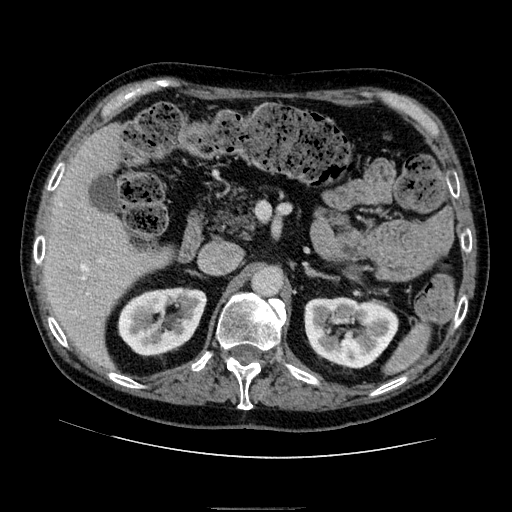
Picture 1: Axial slice of a venous-phase CT, soft-tissue window.
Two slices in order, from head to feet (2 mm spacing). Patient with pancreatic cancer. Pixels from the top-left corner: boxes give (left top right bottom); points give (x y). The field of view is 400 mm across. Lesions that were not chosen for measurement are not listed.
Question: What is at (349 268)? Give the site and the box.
Answer: Outer part of the tumor in the pancreas, 16 × 14 mm; box (343 262 362 279).
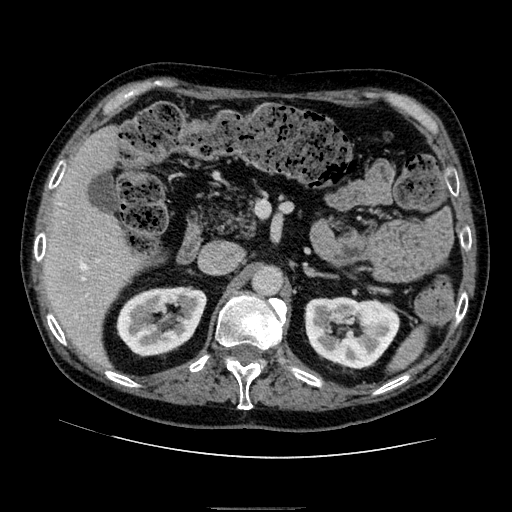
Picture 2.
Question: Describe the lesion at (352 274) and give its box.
Answer: Outer part of the tumor in the pancreas, 10 × 9 mm; box (347 268 358 278).